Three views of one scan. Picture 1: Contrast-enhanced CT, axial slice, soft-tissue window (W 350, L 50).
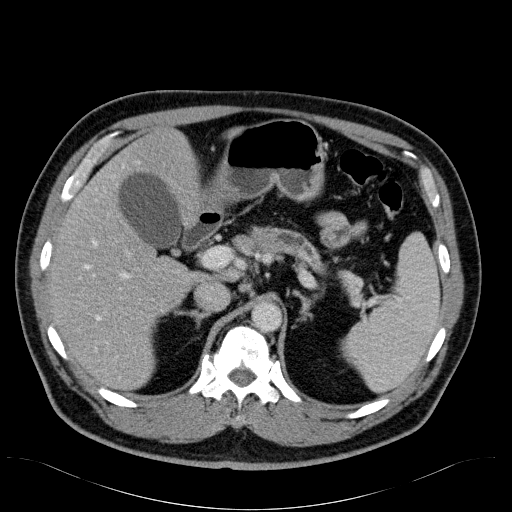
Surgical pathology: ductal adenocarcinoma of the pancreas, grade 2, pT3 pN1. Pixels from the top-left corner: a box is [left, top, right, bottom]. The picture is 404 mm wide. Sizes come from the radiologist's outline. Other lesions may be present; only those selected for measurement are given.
- Lymph node: 22 × 12 mm, averaging 80 HU; box [233, 234, 253, 258]
- Tumor in the body of the pancreas: 40 × 20 mm, mean 50 HU; box [257, 228, 306, 256]
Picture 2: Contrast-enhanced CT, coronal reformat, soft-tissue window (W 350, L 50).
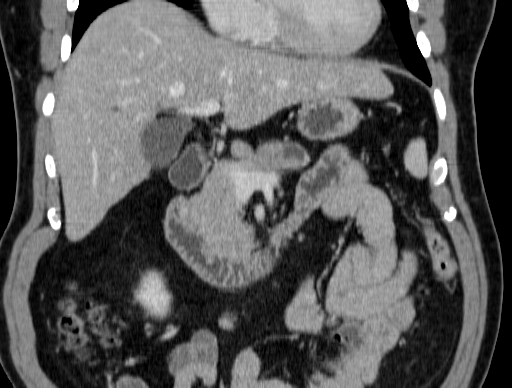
- Lesion in the liver: 10 × 9 mm, averaging 35 HU; box [109, 103, 120, 113]
- Lymph node: 16 mm in short axis, about 70 HU; box [232, 139, 252, 155]
- Tumor in the body of the pancreas: 43 × 18 mm, about 45 HU; box [253, 146, 306, 166]
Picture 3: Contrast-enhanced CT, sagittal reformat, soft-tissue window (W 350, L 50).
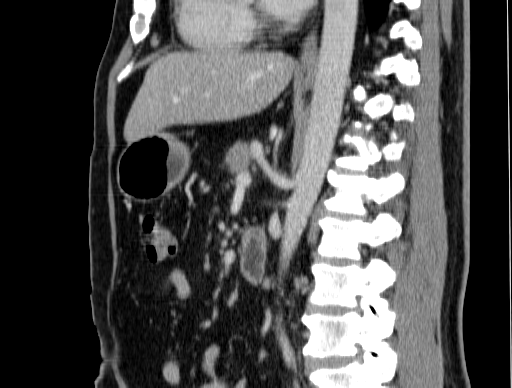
- Tumor in the body of the pancreas: 22 × 18 mm, averaging 65 HU; box [228, 146, 253, 166]
Whole tumor in the body of the pancreas: 43 × 20 mm across and 16 mm from top to bottom; volume about 9.4 mL.